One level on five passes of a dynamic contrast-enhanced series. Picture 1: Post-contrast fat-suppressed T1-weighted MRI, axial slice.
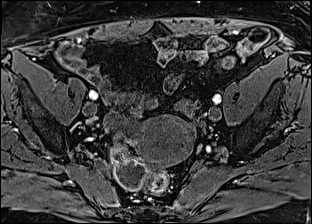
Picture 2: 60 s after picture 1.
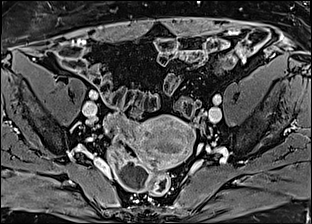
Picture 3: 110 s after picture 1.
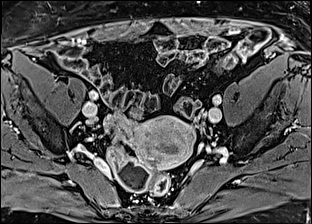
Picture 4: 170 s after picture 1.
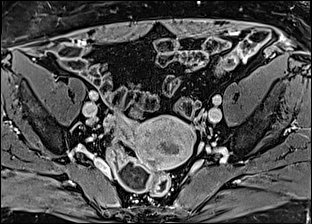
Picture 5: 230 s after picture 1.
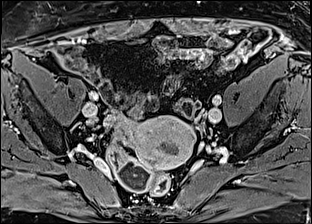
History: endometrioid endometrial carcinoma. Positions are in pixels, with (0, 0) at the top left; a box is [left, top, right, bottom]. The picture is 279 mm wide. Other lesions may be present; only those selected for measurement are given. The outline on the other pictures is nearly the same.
- Uterus with the tumor inside it: 5.9 cm in long axis; box [131, 115, 195, 169]
Compared with picture 1, the uterus with the tumor inside it has a signal of 1.8× on picture 2, 2.0× on picture 3, 2.0× on picture 4 and 2.0× on picture 5.